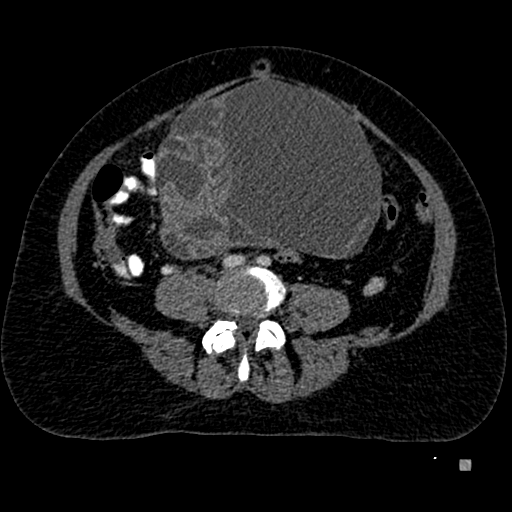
Picture 1: Axial slice of a contrast-enhanced CT (venous phase), soft-tissue window.
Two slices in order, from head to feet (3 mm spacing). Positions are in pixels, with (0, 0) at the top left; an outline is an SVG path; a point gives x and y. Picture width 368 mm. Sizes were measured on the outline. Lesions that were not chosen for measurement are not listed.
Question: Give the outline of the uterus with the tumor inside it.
Answer: Outline M270 80L304 87L331 101L354 120L366 139L379 169L380 198L377 215L362 249L354 255L342 259L279 247H244L197 259L175 255L164 246L157 229L160 214L157 161L161 146L172 125L184 112L197 103L250 81Z, 166 × 132 mm.
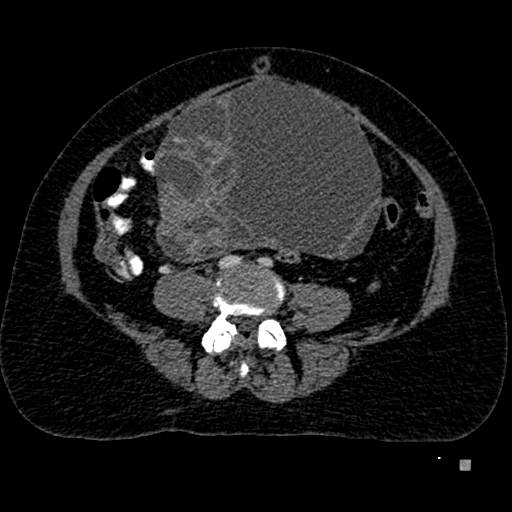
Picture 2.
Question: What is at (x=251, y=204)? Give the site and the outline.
Answer: Uterus with the tumor inside it, 168 × 137 mm; outline M255 80H272L302 86L331 102L354 120L368 143L380 173L381 192L377 217L364 248L347 259L328 258L290 247L243 248L191 263L171 258L160 250L156 235L161 213L156 165L159 148L169 126L180 113L196 103Z.
The tumor in the uterus proved to be endometrioid endometrial carcinoma.